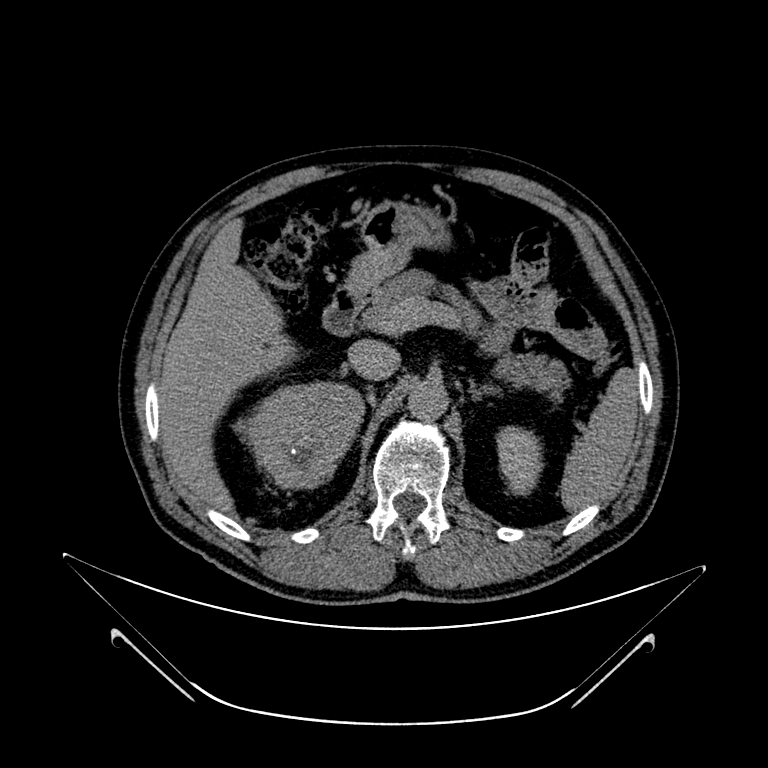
Picture 1: Axial slice of a delayed-phase CT, soft-tissue window, mean of 3 thin slices.
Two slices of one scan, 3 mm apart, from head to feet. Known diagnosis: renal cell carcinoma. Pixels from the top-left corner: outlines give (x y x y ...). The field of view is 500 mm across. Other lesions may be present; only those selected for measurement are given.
FINDINGS: The picture shows the outlined region in the right kidney, 83 × 70 mm; outline (299 383 341 383 353 388 361 396 364 414 332 475 309 490 275 485 260 470 240 428 241 420 257 405 283 387).
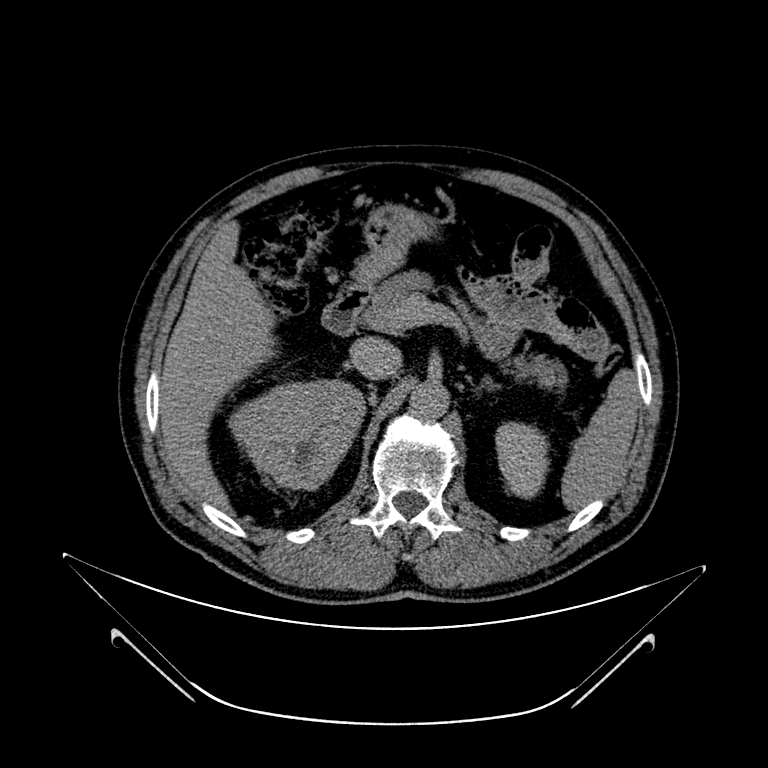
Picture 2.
FINDINGS: Outlined region in the right kidney: 90 mm in long axis; outline (331 379 357 388 366 406 360 425 332 474 312 490 290 489 264 477 253 464 229 425 230 416 241 405 290 382).